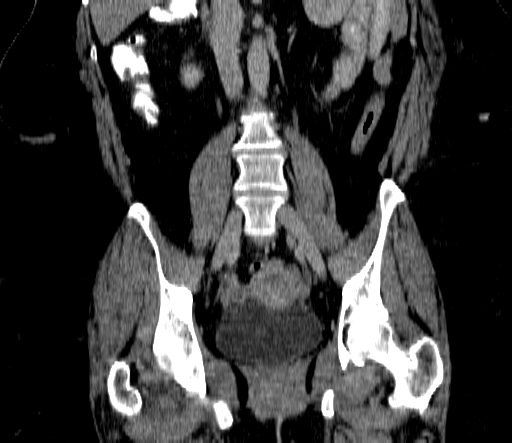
Coronal reformat of a CT, soft-tissue window (W 300, L 70).
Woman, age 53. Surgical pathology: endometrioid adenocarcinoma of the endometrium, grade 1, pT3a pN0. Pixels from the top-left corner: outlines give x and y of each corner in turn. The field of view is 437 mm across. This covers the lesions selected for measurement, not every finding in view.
The outlined region in the uterus is seen (33 mm in long axis); <outline>263 271 282 271 290 275 292 282 290 285 291 290 286 294 267 294 259 290 260 286 255 279</outline>.